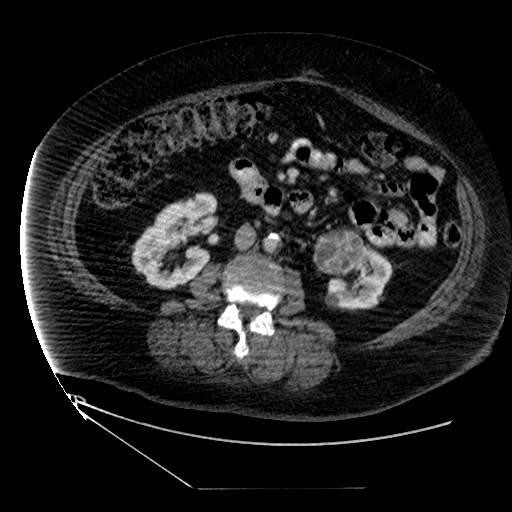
Axial slice of a contrast-enhanced CT, soft-tissue window (W 400, L 90).
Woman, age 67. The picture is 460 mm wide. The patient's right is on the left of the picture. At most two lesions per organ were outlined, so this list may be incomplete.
Measured lesion: A tumor in the left kidney is seen (48 × 41 mm, mean 75 HU).
Pathology of the tumor in the left kidney: renal cell carcinoma of the clear cell type.